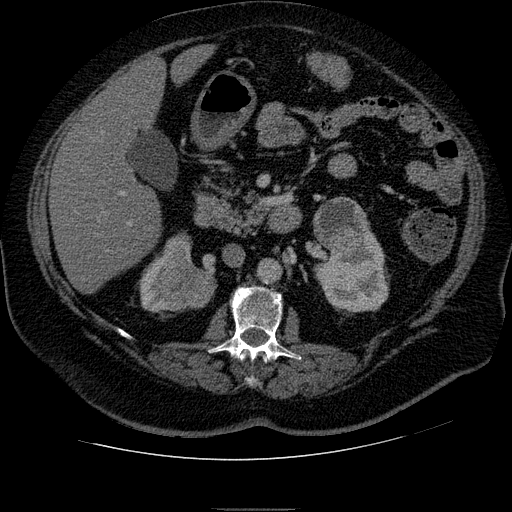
Contrast-enhanced CT, axial slice, soft-tissue window (W 450, L 110).
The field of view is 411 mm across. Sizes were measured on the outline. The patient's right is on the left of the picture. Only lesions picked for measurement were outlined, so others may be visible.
Selected for measurement: Right renal mass: 46 × 40 mm, averaging 75 HU.
Tissue diagnosis of the right renal mass: clear cell renal cell carcinoma.